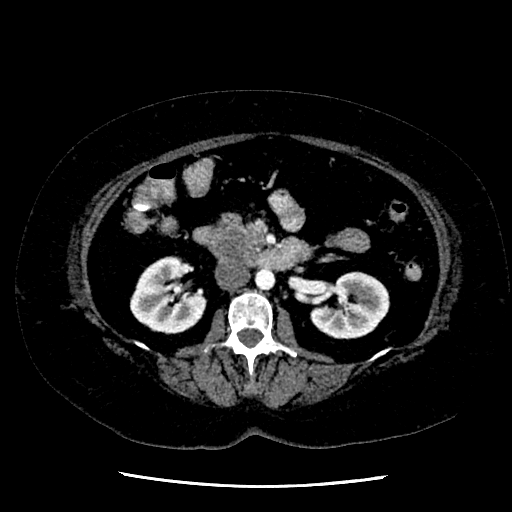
Picture 1: Contrast-enhanced CT (arterial phase), axial slice, soft-tissue window (W 300, L 70).
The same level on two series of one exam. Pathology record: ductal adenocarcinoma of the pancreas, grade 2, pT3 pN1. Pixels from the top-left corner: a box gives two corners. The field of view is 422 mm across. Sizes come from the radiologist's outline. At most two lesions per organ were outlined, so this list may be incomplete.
FINDINGS: Pancreatic head mass: 4.1 × 3.1 cm, about 60 HU; box x1=209 y1=225 x2=255 y2=261.
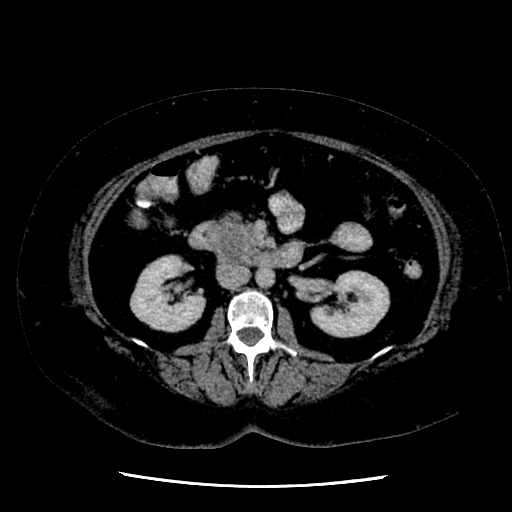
Picture 2: Venous-phase CT, axial slice, soft-tissue window (W 300, L 70).
FINDINGS: The picture shows a pancreatic head mass, 4.0 cm in long axis, mean 60 HU; box x1=209 y1=221 x2=252 y2=262.
The pancreatic head mass measures 60 HU on picture 1 (arterial phase) and 60 HU on picture 2 (venous phase).